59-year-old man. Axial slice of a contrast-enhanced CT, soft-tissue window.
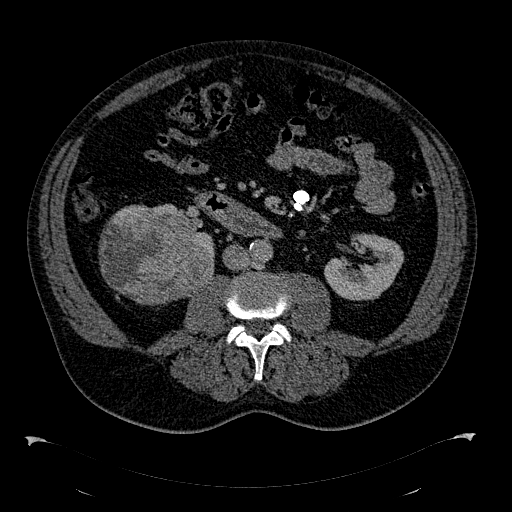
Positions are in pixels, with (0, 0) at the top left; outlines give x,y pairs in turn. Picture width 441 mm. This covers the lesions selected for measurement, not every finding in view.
FINDINGS: A right renal mass is seen (102 mm in long axis); outline (131,205,142,205,184,217,209,248,212,271,208,280,190,293,153,304,139,302,114,289,105,280,99,261,99,243,108,219,121,208).
IMPRESSION: Pathology of the right renal mass: clear cell RCC.